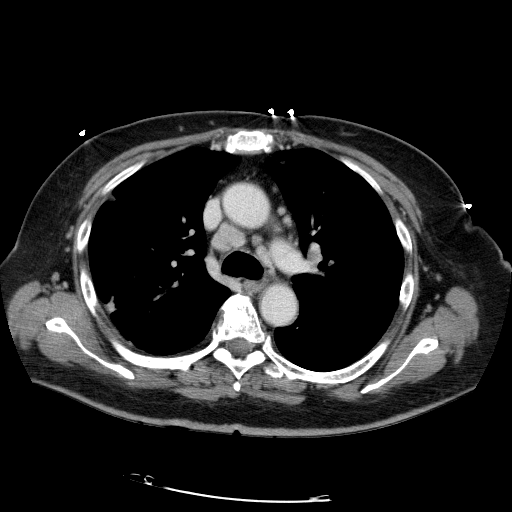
Picture 1: Axial slice of a contrast-enhanced CT through the chest, soft-tissue window (W 350, L 50), mean of 3 thin slices.
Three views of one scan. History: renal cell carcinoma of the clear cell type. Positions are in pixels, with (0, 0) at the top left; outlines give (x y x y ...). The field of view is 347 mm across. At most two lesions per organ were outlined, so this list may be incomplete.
FINDINGS: The picture shows a mediastinal lymph node, 2.4 × 1.9 cm, averaging 105 HU; outline (223 223 228 223 237 228 243 232 245 238 244 243 241 246 233 247 223 252 218 251 214 249 211 244 211 241 217 228).
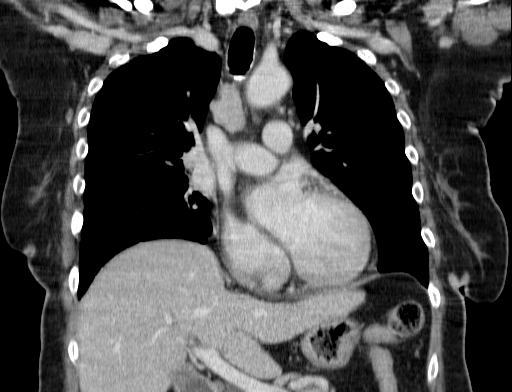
Picture 2: Contrast-enhanced CT, coronal reformat, soft-tissue window (W 350, L 50).
FINDINGS: A mediastinal lymph node is seen (3.5 × 2.1 cm, about 105 HU); outline (224 83 235 85 240 98 244 126 235 133 229 133 214 121 210 108 212 100 219 98 221 86).
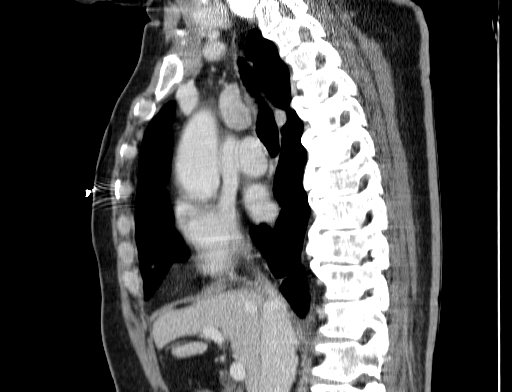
Picture 3: Contrast-enhanced CT, sagittal reformat, soft-tissue window (W 350, L 50).
FINDINGS: The picture shows a mediastinal lymph node, 3.3 × 1.8 cm, averaging 110 HU; outline (230 83 237 84 240 98 246 106 252 119 249 126 245 129 235 130 228 127 220 112 218 104 220 93 223 87).
In three dimensions the mediastinal lymph node is 2.4 × 1.9 × 3.5 cm (long axis, short axis, height), with a volume near 7.6 mL.